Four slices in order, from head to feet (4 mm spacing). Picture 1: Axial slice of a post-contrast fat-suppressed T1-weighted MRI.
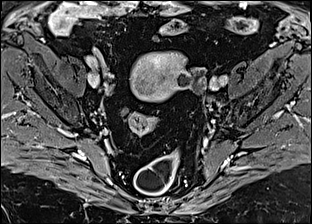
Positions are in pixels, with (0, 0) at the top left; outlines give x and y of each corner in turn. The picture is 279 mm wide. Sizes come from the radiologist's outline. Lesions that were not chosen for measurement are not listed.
[{"finding": "uterus", "details": "58 × 45 mm", "outline": "<outline>175 51 185 56 184 66 191 75 191 83 188 88 176 91 157 102 141 100 133 95 130 88 131 73 140 56 153 52</outline>"}]
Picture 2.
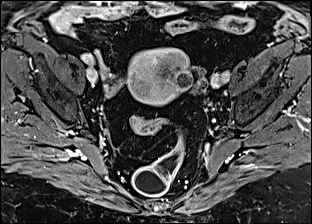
[{"finding": "uterus with the tumor inside it", "details": "62 mm in long axis", "outline": "<outline>174 47 186 52 190 60 192 82 186 92 161 106 140 102 131 94 127 85 127 70 136 52</outline>"}]
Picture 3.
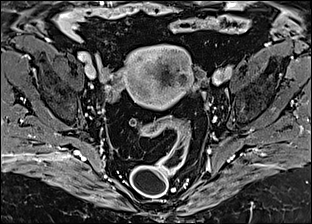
[{"finding": "uterus with the tumor inside it", "details": "66 × 59 mm", "outline": "<outline>161 45 183 49 191 57 194 84 188 93 176 103 159 110 135 103 129 95 124 81 128 55 138 49</outline>"}]
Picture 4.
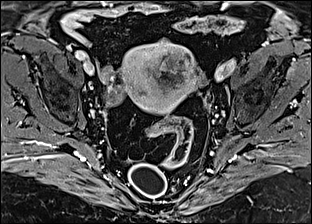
[{"finding": "uterus with the tumor inside it", "details": "70 × 66 mm", "outline": "<outline>170 42 185 47 193 55 196 83 191 94 178 106 159 115 139 109 128 97 122 80 123 60 125 53 134 47</outline>"}]
Tissue diagnosis of the tumor in the uterus: endometrioid adenocarcinoma of the endometrium.